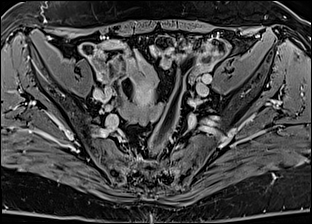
Post-contrast fat-suppressed T1-weighted MRI, axial slice.
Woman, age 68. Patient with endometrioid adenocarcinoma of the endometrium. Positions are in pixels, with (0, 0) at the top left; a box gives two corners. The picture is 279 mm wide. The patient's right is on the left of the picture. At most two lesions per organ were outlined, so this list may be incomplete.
The picture shows the outer part of the uterus, 1.9 cm in long axis; box x1=134 y1=87 x2=153 y2=106.